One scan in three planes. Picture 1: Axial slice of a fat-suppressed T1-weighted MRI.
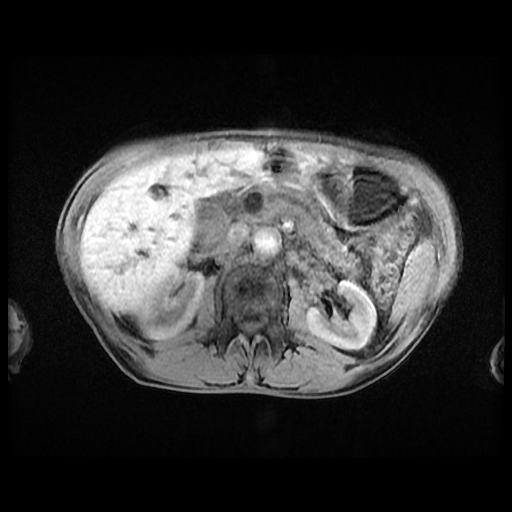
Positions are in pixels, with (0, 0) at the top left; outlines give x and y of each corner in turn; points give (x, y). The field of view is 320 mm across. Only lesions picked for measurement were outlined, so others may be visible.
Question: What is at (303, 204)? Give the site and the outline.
Answer: Outlined region along the pancreatic duct, 65 × 6 mm; <outline>286 193 308 203 317 215 323 234 349 261 341 259 323 244 315 233 314 223 306 209 285 200 268 200 269 195</outline>.
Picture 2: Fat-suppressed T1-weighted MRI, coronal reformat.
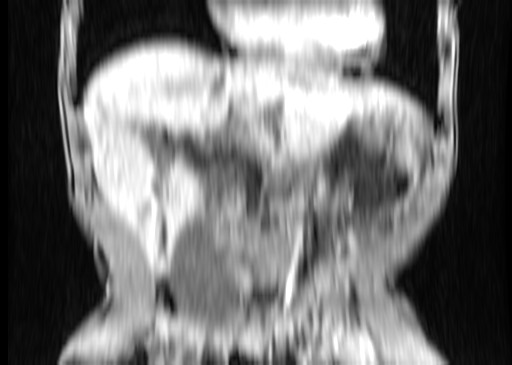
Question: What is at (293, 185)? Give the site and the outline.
Answer: Outlined region along the pancreatic duct, 25 × 17 mm; <outline>292 173 296 174 298 181 291 200 285 200 280 196 274 200 270 197 262 194 267 190 269 179 284 178</outline>.
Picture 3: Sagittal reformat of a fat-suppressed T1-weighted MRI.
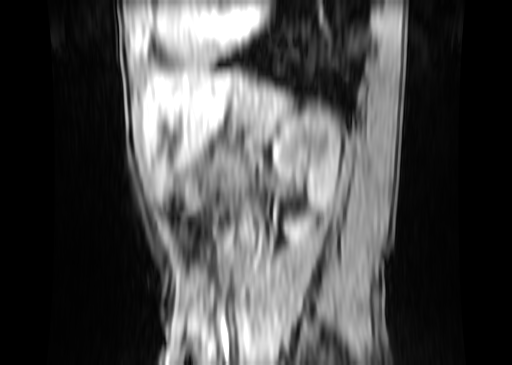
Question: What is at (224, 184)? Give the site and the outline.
Answer: Outlined region along the pancreatic duct, 16 × 14 mm; <outline>225 168 229 170 229 180 233 185 230 190 214 190 212 185 216 180 214 169</outline>.
Over the whole scan the outlined region along the pancreatic duct measures 66 × 7 × 21 mm (long axis, short axis, height), about 3.6 mL.